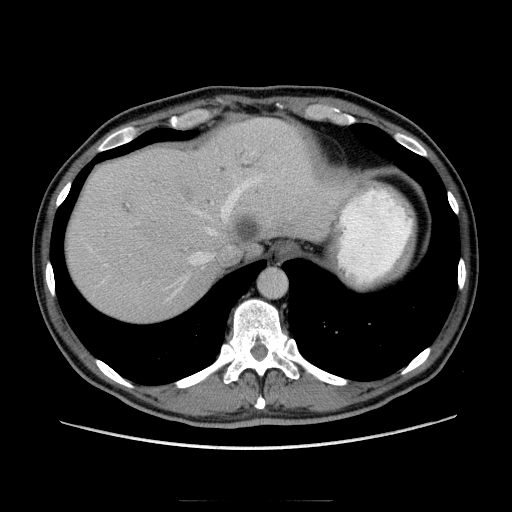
Picture 1: Contrast-enhanced CT, axial slice, soft-tissue window (W 360, L 60).
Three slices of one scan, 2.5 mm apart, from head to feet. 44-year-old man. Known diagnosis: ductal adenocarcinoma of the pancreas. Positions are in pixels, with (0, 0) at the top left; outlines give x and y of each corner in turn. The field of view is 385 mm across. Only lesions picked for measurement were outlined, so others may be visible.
[{"finding": "hepatic lesion (no. 1)", "details": "22 mm in long axis, about 25 HU", "outline": "<outline>243 214 254 215 259 223 260 228 257 237 249 242 244 242 239 240 235 232 235 220 238 216</outline>"}]
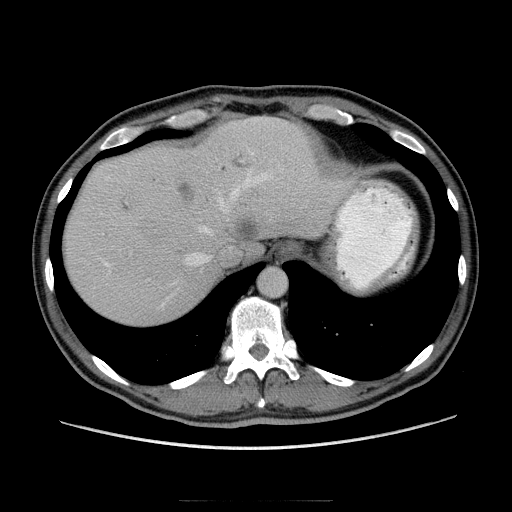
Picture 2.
[{"finding": "hepatic lesion (no. 2)", "details": "12 mm in long axis, mean 55 HU", "outline": "<outline>180 182 188 182 190 185 190 190 184 194 178 193 175 189 176 186</outline>"}, {"finding": "hepatic lesion (no. 1)", "details": "18 mm in long axis, mean 40 HU", "outline": "<outline>248 218 254 220 256 223 257 233 253 239 246 240 238 237 236 230 238 222 242 219</outline>"}]
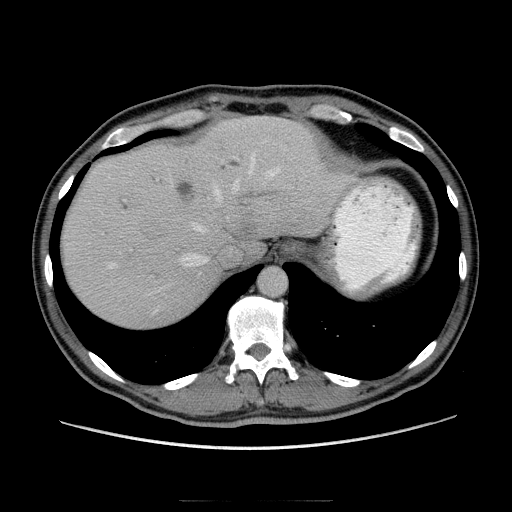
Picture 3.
[{"finding": "hepatic lesion (no. 2)", "details": "14 × 11 mm, averaging 30 HU", "outline": "<outline>186 180 191 184 191 191 183 195 178 194 175 189 176 184 179 181</outline>"}, {"finding": "edge of the hepatic lesion (no. 1)", "details": "11 mm in long axis", "outline": "<outline>244 224 254 224 255 232 252 235 243 234 242 228</outline>"}]